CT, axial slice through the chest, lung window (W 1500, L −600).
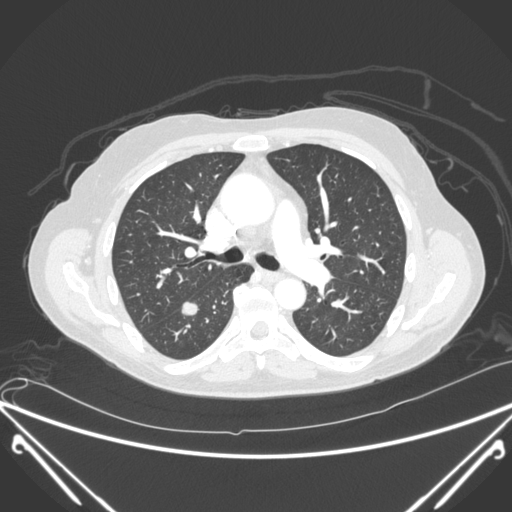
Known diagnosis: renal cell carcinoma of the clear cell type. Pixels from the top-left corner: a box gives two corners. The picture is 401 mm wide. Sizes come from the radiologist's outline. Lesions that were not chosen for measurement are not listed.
Right pulmonary lesion: 1.3 × 1.0 cm; box x1=182 y1=302 x2=197 y2=314.